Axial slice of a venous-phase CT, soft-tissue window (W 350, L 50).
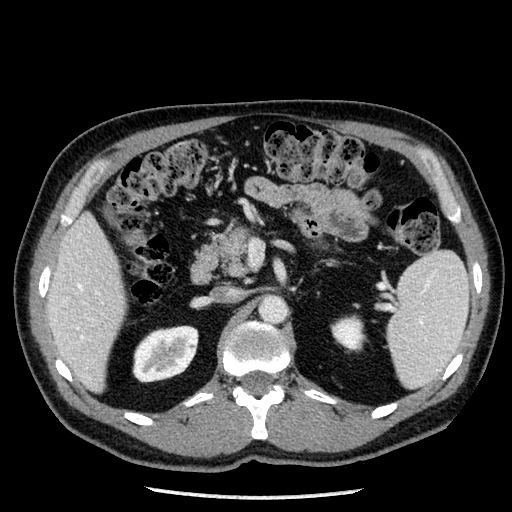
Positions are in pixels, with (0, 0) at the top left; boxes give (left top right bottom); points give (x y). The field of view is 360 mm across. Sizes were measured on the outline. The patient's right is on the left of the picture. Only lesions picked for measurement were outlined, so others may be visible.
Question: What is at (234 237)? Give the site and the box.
Answer: Edge of the region outlined as the pancreatic duct; box (228 227 248 243).